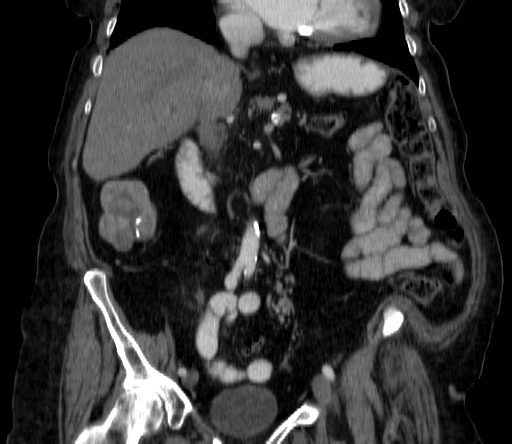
Coronal reformat of a contrast-enhanced CT, soft-tissue window (W 450, L 110).
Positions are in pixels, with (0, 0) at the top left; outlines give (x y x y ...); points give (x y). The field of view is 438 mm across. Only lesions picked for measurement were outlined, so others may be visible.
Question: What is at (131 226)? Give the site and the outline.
Answer: Mass in the right kidney, 64 × 50 mm; outline (136 178 146 187 156 216 155 227 150 238 142 241 136 240 129 250 118 250 99 233 100 217 104 213 100 200 101 191 106 181).
Pathology of the mass in the right kidney: clear cell RCC.